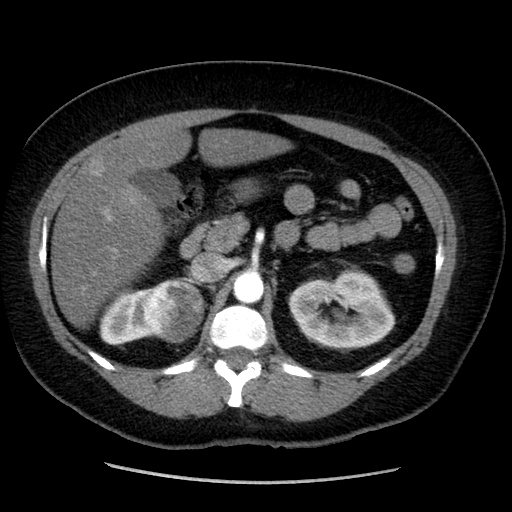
Picture 1: Axial slice of a contrast-enhanced CT, soft-tissue window (W 360, L 60). 376 mm wide.
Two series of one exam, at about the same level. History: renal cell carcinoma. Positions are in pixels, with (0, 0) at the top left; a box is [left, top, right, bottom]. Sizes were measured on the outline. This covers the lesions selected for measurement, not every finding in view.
FINDINGS:
1. Outer part of the lesion in the liver: 11 mm in long axis; box [125, 191, 138, 204].
2. Mass in the right kidney: 47 × 45 mm, mean 85 HU; box [143, 279, 203, 342].
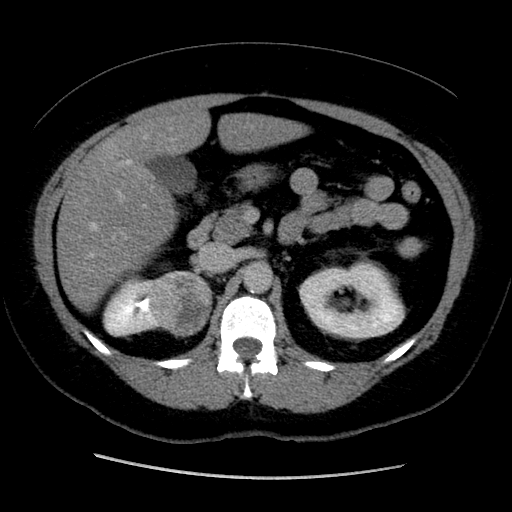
Picture 2: Axial slice of a contrast-enhanced CT (delayed phase), soft-tissue window (W 300, L 70). 371 mm wide.
FINDINGS: The picture shows a mass in the right kidney, 49 × 46 mm, about 75 HU; box [149, 271, 212, 336].
Mean attenuation of the mass in the right kidney: 85 HU on picture 1 and 75 HU on picture 2 (delayed phase).